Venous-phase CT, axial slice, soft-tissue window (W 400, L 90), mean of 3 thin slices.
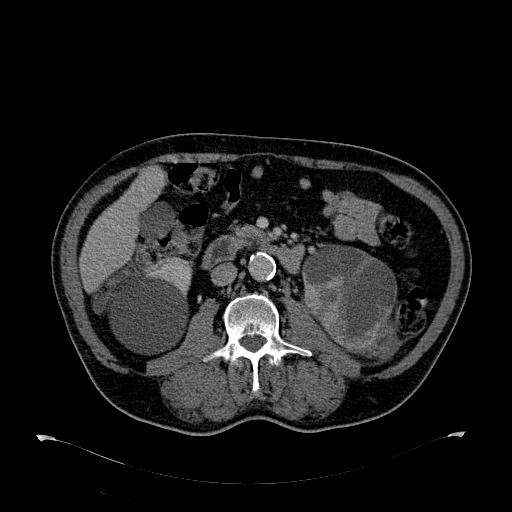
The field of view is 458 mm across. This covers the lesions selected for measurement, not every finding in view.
FINDINGS: A tumor in the left kidney is seen (113 × 78 mm).
IMPRESSION: Pathology of the tumor in the left kidney: clear cell RCC.